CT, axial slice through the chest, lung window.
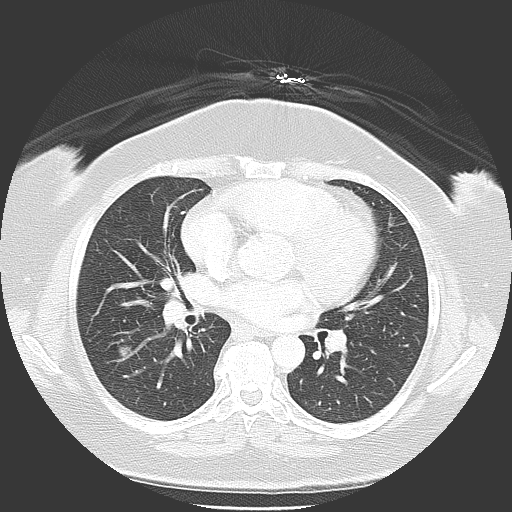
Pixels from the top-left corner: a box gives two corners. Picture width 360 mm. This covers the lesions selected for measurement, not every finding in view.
[{"finding": "metastasis in the right lung", "details": "8 × 7 mm", "box": "x1=119 y1=347 x2=129 y2=356"}]